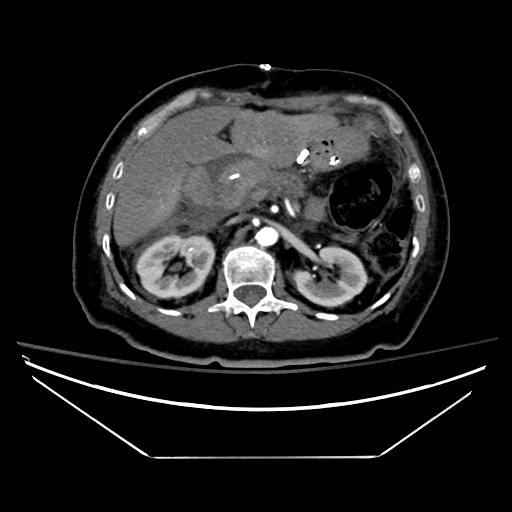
Picture 1: Axial slice of a contrast-enhanced CT, soft-tissue window (W 300, L 70).
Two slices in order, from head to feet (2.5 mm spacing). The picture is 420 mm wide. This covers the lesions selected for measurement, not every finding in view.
FINDINGS: Pancreatic head mass: 23 mm in long axis.
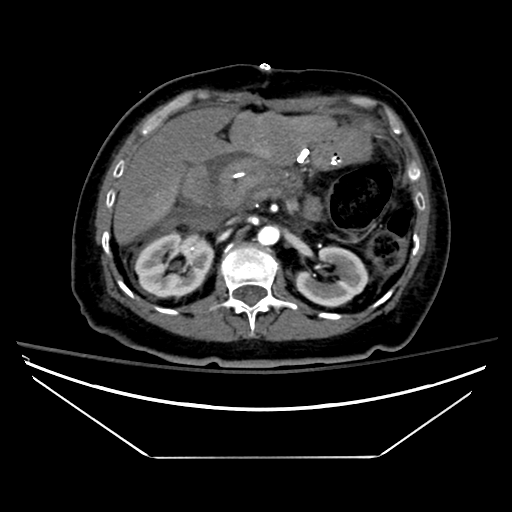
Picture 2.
FINDINGS: A pancreatic head mass is seen (22 × 12 mm).
IMPRESSION: The pancreatic head mass proved to be pancreatic ductal adenocarcinoma.